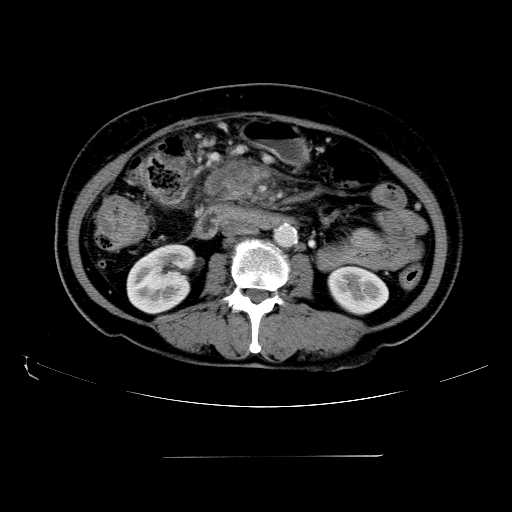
Picture 1: Axial slice of a contrast-enhanced CT, soft-tissue window (W 300, L 70), mean of 3 thin slices.
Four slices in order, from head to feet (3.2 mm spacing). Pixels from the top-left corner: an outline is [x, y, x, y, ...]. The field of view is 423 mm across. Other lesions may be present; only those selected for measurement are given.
Measured lesion:
- Tumor in the head of the pancreas: 5.7 × 3.6 cm; outline [232, 160, 249, 160, 261, 164, 270, 174, 267, 196, 259, 202, 215, 198, 206, 193, 205, 182, 213, 168]
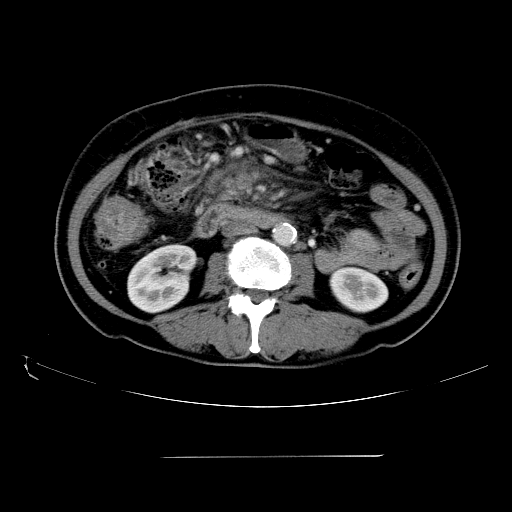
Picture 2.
- Outer part of the tumor in the head of the pancreas: 4.7 × 2.9 cm; outline [245, 162, 260, 170, 260, 177, 250, 191, 236, 198, 218, 199, 207, 190, 208, 180, 213, 172, 230, 163]
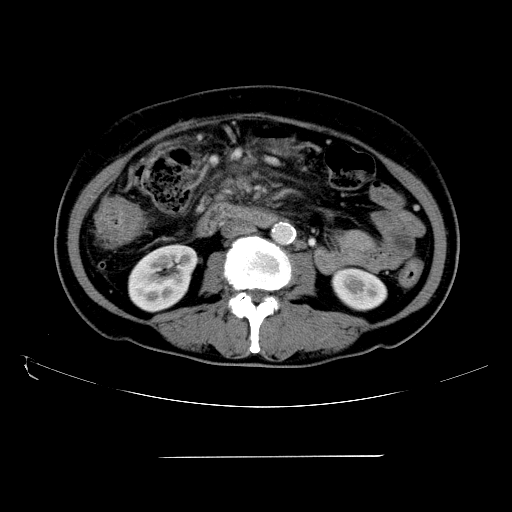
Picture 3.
- Edge of the tumor in the head of the pancreas: 2.7 cm in long axis; outline [228, 164, 238, 164, 247, 167, 246, 173, 251, 175, 252, 179, 248, 185, 239, 189, 221, 187, 220, 182, 227, 176]
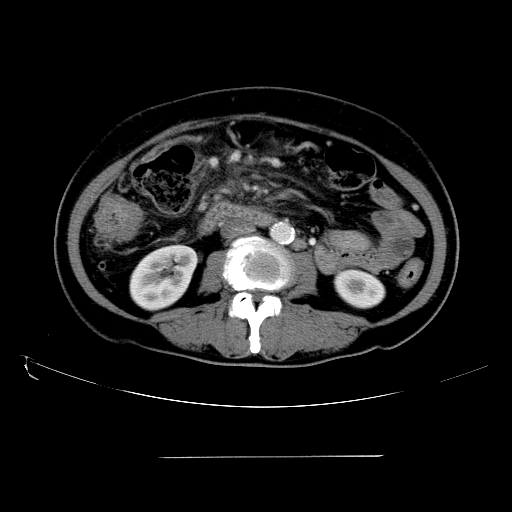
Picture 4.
- Outer part of the tumor in the head of the pancreas: 1.9 × 1.3 cm; outline [238, 167, 242, 168, 243, 182, 235, 185, 226, 185, 226, 182, 230, 176, 233, 168]
Tissue diagnosis of the tumor in the head of the pancreas: pancreatic ductal adenocarcinoma.